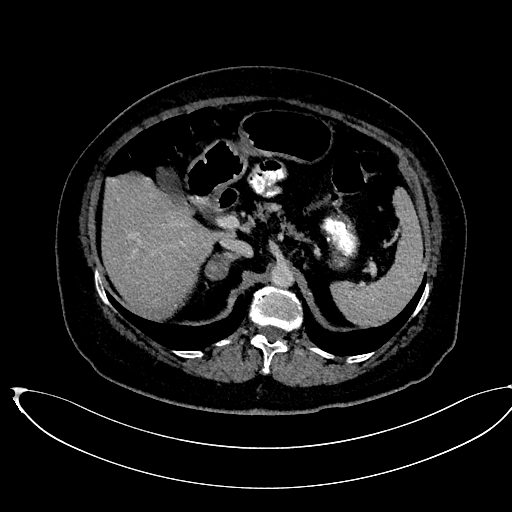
Picture 1: Axial slice of a venous-phase CT, soft-tissue window (W 300, L 70).
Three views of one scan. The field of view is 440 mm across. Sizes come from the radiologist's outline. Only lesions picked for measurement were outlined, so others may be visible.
A right adrenal lesion is seen (24 × 20 mm, mean 40 HU).
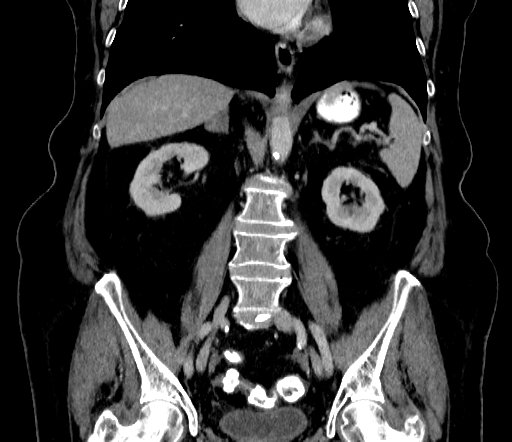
Picture 2: Venous-phase CT, coronal reformat, soft-tissue window (W 300, L 70).
The picture shows a right adrenal lesion, 25 × 16 mm, averaging 40 HU.
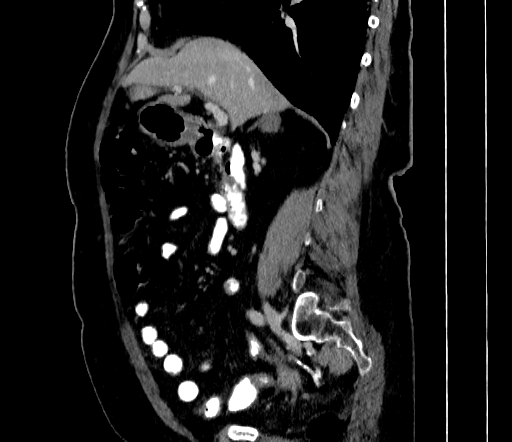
Picture 3: Venous-phase CT, sagittal reformat, soft-tissue window (W 300, L 70).
The picture shows a right adrenal lesion, 23 mm in long axis, mean 35 HU.
Whole right adrenal lesion: 24 × 20 mm across and 20 mm from top to bottom; volume about 4.5 mL.